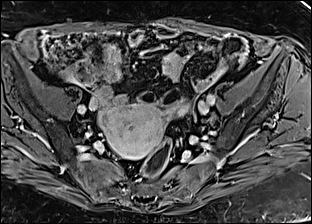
Picture 1: Post-contrast fat-suppressed T1-weighted MRI, axial slice. 279 mm wide.
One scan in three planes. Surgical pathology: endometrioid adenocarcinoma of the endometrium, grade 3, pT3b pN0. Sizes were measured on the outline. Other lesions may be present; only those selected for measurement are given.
FINDINGS: The picture shows the uterus (wall and tumor together), 59 mm in long axis.
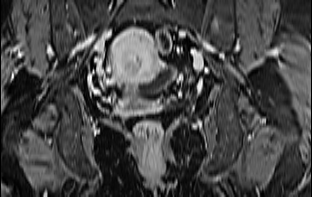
Picture 2: Post-contrast fat-suppressed T1-weighted MRI, coronal reformat. 279 mm wide.
FINDINGS: The uterus (wall and tumor together) is seen (78 × 50 mm).
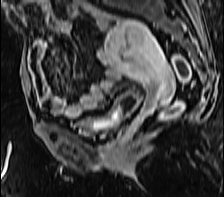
Picture 3: Post-contrast fat-suppressed T1-weighted MRI, sagittal reformat. 200 mm wide.
FINDINGS: The picture shows the uterus (wall and tumor together), 87 × 47 mm.
Whole uterus (wall and tumor together): 59 × 49 × 82 mm (long axis, short axis, height); volume about 100 mL.